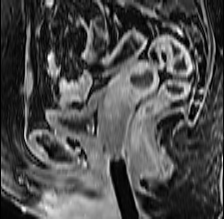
Sagittal reformat of a post-contrast fat-suppressed T1-weighted MRI.
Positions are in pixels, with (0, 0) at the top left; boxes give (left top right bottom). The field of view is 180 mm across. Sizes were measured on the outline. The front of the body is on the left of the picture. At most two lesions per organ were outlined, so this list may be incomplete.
- Uterus with the tumor inside it: 58 × 32 mm; box (103 60 158 118)
The tumor in the uterus proved to be endometrioid endometrial carcinoma.